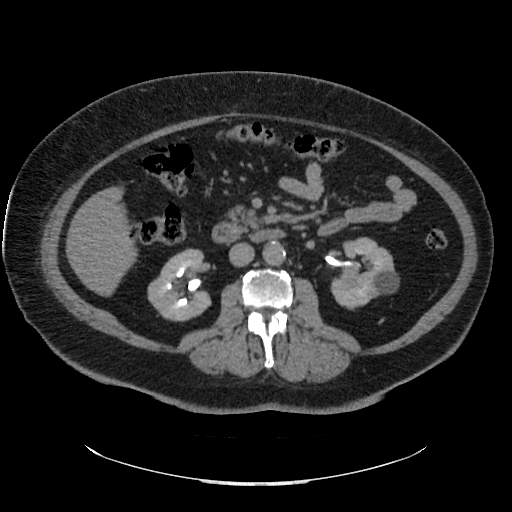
Picture 1: Axial slice of a contrast-enhanced CT (delayed phase), soft-tissue window (W 400, L 40), mean of 3 thin slices.
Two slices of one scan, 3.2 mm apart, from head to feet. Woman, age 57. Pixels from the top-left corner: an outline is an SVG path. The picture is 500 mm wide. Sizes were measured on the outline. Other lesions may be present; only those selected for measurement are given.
The picture shows the edge of the mass in the left kidney, 19 × 18 mm; outline M346 266L355 267L358 272L357 280L352 284L344 282L341 278V270Z.
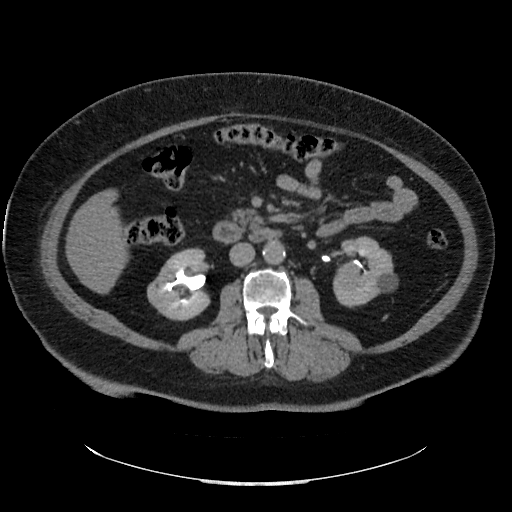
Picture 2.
The picture shows a mass in the left kidney, 27 × 24 mm, mean 50 HU; outline M349 262L357 265L359 268L360 278L355 287L344 288L337 281V272L341 265Z.
Pathology of the mass in the left kidney: renal cell carcinoma of the clear cell type.